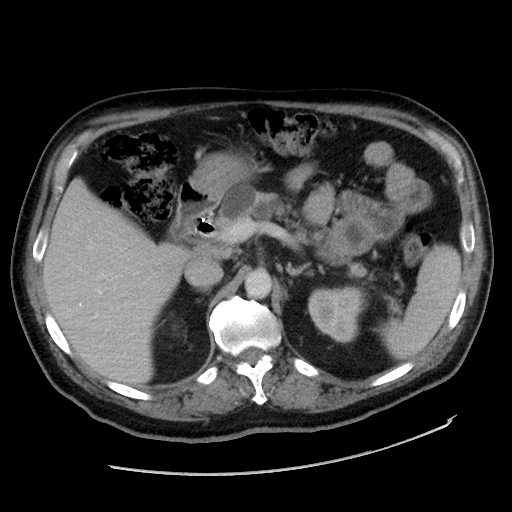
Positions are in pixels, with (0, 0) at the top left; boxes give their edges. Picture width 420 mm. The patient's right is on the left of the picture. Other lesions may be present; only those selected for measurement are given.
FINDINGS: Tumor in the pancreas: 3.4 × 2.1 cm; box (left=222, top=183, right=254, bottom=219).
Axial slice of a contrast-enhanced CT, soft-tissue window.